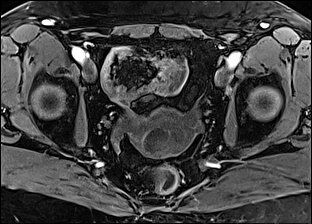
Picture 1: Axial slice of a post-contrast fat-suppressed T1-weighted MRI.
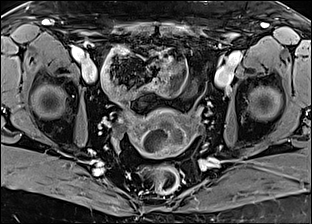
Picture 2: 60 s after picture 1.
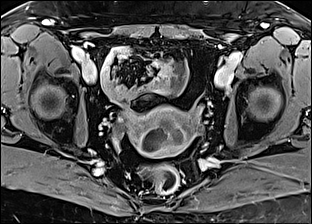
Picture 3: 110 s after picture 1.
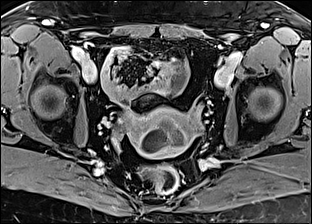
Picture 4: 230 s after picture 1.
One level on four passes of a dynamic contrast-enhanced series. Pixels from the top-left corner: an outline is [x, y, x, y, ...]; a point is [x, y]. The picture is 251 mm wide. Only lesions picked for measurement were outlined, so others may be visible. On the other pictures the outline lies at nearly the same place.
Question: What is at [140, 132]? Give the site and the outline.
Answer: Uterus (wall and tumor together), 5.4 × 4.4 cm; outline [158, 107, 170, 107, 189, 117, 193, 126, 193, 136, 185, 152, 159, 159, 145, 157, 136, 151, 129, 139, 127, 126, 129, 120].
Signal of the uterus (wall and tumor together), relative to picture 1: 1.6× on picture 2, 1.7× on picture 3 and 1.8× on picture 4.
Tissue diagnosis of the tumor in the uterus: endometrioid adenocarcinoma of the endometrium.